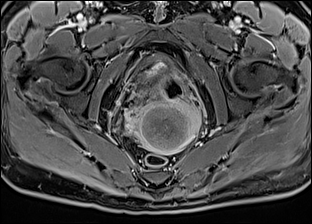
Post-contrast fat-suppressed T1-weighted MRI, oblique axial slice.
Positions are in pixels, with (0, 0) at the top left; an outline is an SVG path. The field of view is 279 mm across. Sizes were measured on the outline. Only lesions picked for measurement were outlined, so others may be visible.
Uterus (wall and tumor together): 56 × 49 mm; outline M170 101L189 108L197 117L198 130L195 136L185 148L173 154H162L151 150L138 135V116L143 108L153 103Z.
Tissue diagnosis of the tumor in the uterus: endometrial carcinoma, endometrioid type.